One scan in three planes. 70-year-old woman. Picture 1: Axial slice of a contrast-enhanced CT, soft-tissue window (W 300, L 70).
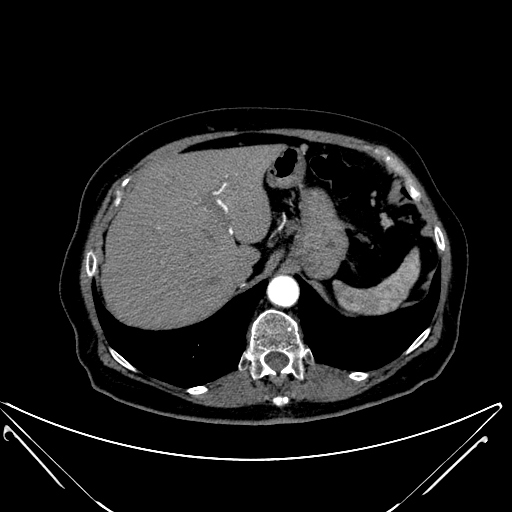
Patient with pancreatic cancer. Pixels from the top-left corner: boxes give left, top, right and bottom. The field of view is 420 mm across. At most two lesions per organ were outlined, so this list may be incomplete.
FINDINGS: The picture shows a perigastric lymph node, 16 × 12 mm, about 25 HU; <box>284 219 299 234</box>.
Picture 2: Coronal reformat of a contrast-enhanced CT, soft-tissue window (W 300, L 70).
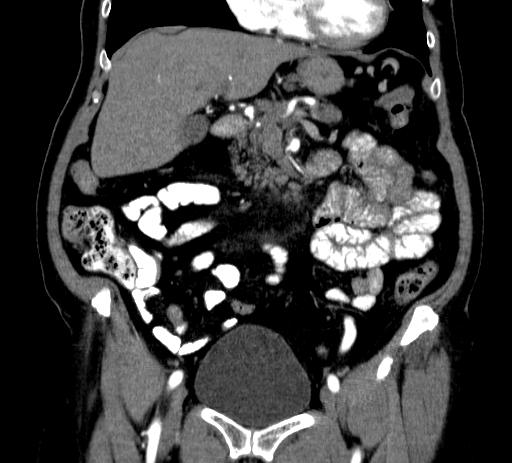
FINDINGS: Perigastric lymph node: 11 mm in short axis, averaging 20 HU; <box>284 73 299 90</box>.
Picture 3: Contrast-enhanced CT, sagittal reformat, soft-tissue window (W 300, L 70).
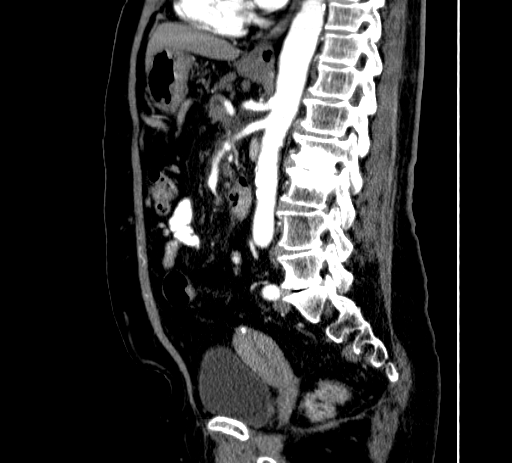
FINDINGS: The picture shows a perigastric lymph node, 14 mm in short axis, about 20 HU; <box>219 73 235 90</box>.
Whole perigastric lymph node: 16 × 12 mm across and 15 mm from top to bottom; volume about 1.3 mL.